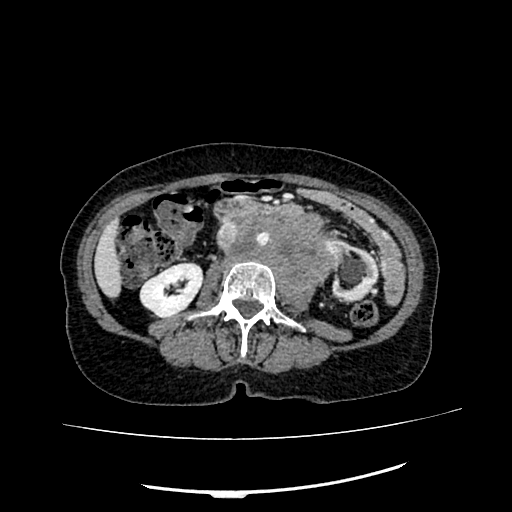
Picture 1: Contrast-enhanced CT, axial slice, soft-tissue window (W 360, L 60).
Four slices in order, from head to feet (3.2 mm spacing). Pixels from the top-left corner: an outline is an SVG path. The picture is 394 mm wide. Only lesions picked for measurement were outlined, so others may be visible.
The picture shows a mass in the retroperitoneum, 83 × 71 mm; outline M306 212L319 216L323 228L334 236L327 247L334 265L321 278L307 302L296 306L282 302L268 265L249 259L235 261L230 258L229 249L243 218L295 216Z.
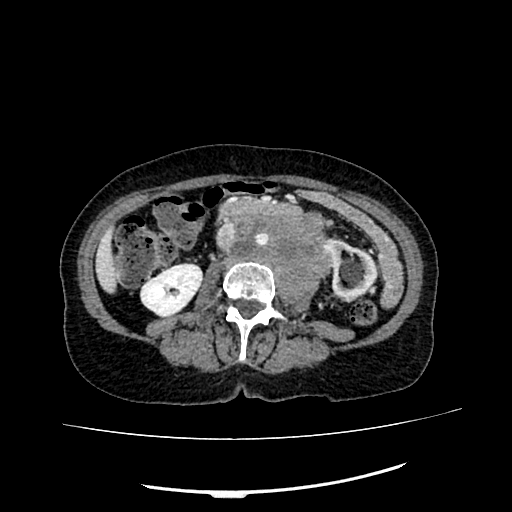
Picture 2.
Mass in the retroperitoneum: 88 mm in long axis; outline M311 211L319 213L327 237L325 250L329 269L306 304L294 306L278 297L276 273L271 266L254 260H230L236 234L231 216L259 214L299 217Z.
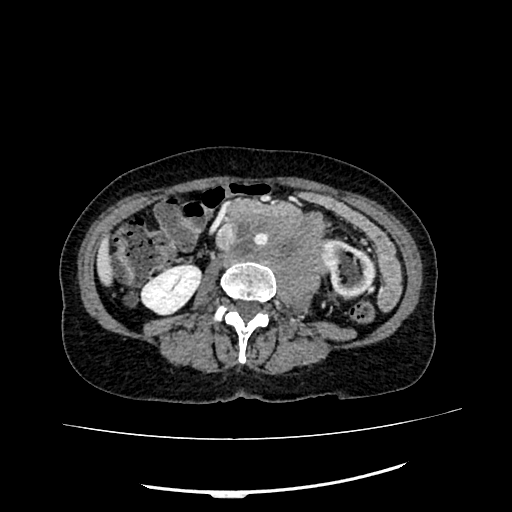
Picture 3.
Mass in the retroperitoneum: 86 × 69 mm; outline M316 212L323 218L321 251L324 271L304 306L287 304L280 300L277 292V275L269 265L254 260L233 264L227 262L226 257L236 239L235 226L242 215L251 213L268 217H294Z.
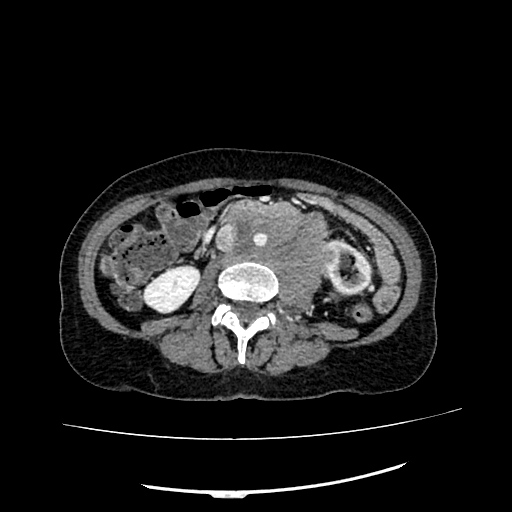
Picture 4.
A mass in the retroperitoneum is seen (97 × 66 mm); outline M231 206H238L266 219L320 213L325 218L328 230L325 244L329 258L324 264V275L307 307L281 304L278 296L279 279L271 268L257 261L227 263L226 258L232 247L233 235L227 224V215Z.